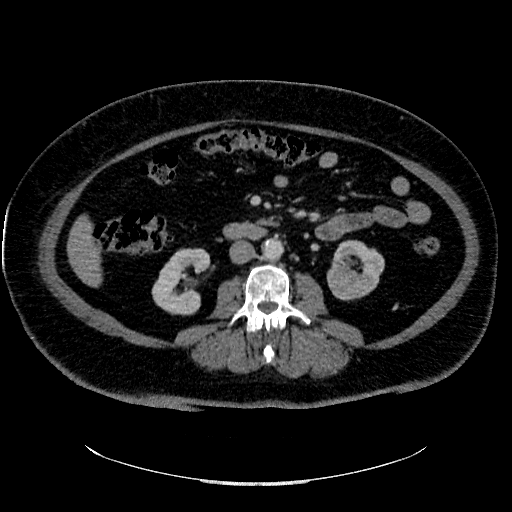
Picture 1: Contrast-enhanced CT (venous phase), axial slice, soft-tissue window (W 360, L 60).
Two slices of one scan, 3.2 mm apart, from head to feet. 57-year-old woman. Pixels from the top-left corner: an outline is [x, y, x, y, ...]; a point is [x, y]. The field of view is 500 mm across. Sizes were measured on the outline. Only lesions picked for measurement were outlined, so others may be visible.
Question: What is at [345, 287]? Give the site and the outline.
Answer: Tumor in the left kidney, 38 × 31 mm, about 65 HU; outline [335, 266, 342, 266, 353, 270, 358, 274, 361, 282, 361, 288, 356, 298, 345, 300, 338, 298, 332, 293, 327, 280, 327, 274, 330, 268].
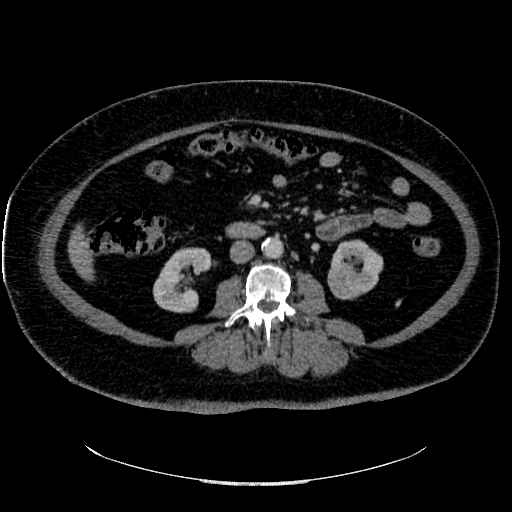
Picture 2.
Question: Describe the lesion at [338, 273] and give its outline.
Answer: Tumor in the left kidney, 38 × 30 mm, averaging 65 HU; outline [337, 265, 344, 265, 351, 268, 356, 273, 359, 278, 361, 287, 358, 295, 353, 298, 347, 299, 339, 298, 332, 293, 329, 287, 327, 278, 328, 272, 332, 266].
Tissue diagnosis of the tumor in the left kidney: renal cell carcinoma of the clear cell type.